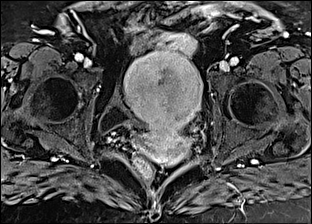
Axial slice of a post-contrast fat-suppressed T1-weighted MRI.
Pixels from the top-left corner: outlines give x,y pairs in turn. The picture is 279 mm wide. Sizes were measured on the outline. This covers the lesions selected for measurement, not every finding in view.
[{"finding": "uterus with the tumor inside it", "details": "104 × 71 mm", "outline": "(157,51,174,51,184,55,198,69,202,81,200,109,182,132,190,144,191,151,186,160,169,166,154,162,132,146,130,137,147,131,149,126,144,120,134,115,124,96,124,75,128,67,141,56)"}]